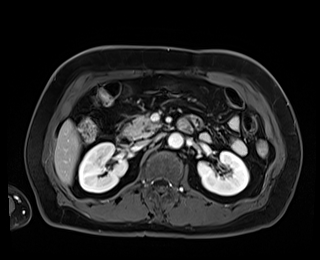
Picture 1: Axial slice of a post-contrast fat-suppressed T1-weighted MRI.
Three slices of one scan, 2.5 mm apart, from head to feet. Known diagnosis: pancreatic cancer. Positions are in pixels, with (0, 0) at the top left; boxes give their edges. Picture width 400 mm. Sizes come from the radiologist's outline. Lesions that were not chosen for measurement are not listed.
- Mass in the pancreas: 20 mm in long axis; box (left=143, top=125, right=158, bottom=133)
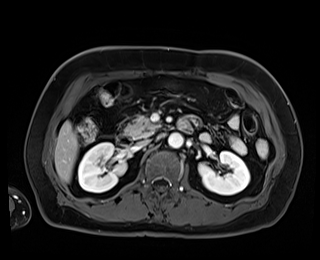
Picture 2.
- Edge of the mass in the pancreas: 10 × 5 mm; box (left=142, top=128, right=149, bottom=131)
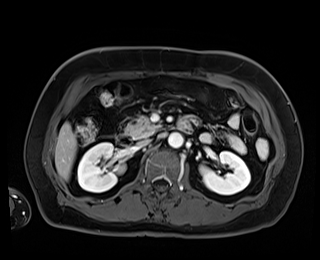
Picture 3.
- Edge of the mass in the pancreas: 8 × 5 mm; box (left=143, top=128, right=149, bottom=131)